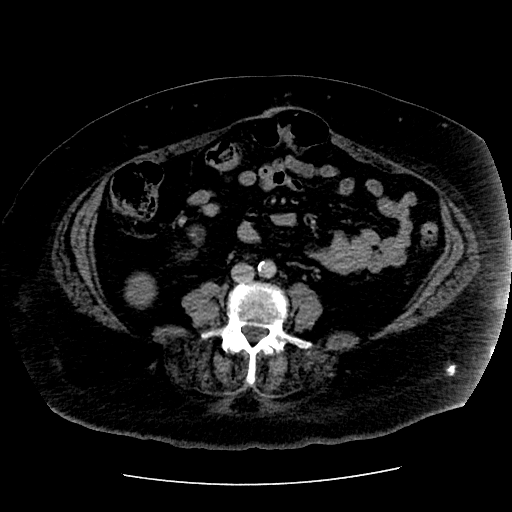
Picture 1: Contrast-enhanced CT, axial slice, soft-tissue window (W 300, L 70).
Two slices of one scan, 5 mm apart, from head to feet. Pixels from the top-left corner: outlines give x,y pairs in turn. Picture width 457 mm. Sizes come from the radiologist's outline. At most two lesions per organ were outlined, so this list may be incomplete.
FINDINGS: A right renal mass is seen (3.5 × 3.0 cm); outline (135,271,141,271,151,274,153,277,156,285,156,292,153,302,148,307,142,309,137,309,132,307,126,301,124,296,124,284,125,280,130,273).
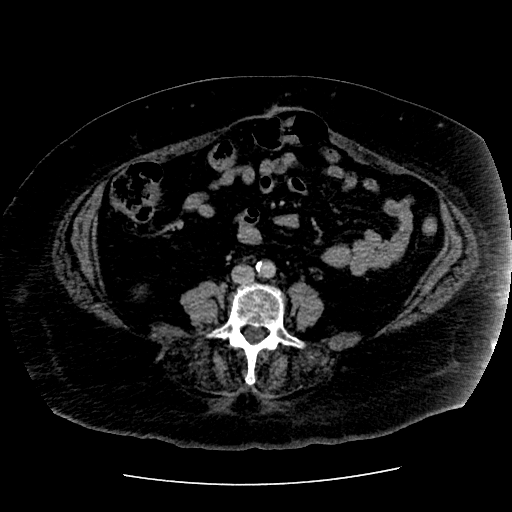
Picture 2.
FINDINGS: Outer part of the right renal mass: 2.0 × 1.7 cm; outline (136,283,146,283,149,289,147,297,140,302,135,302,131,297,131,287).